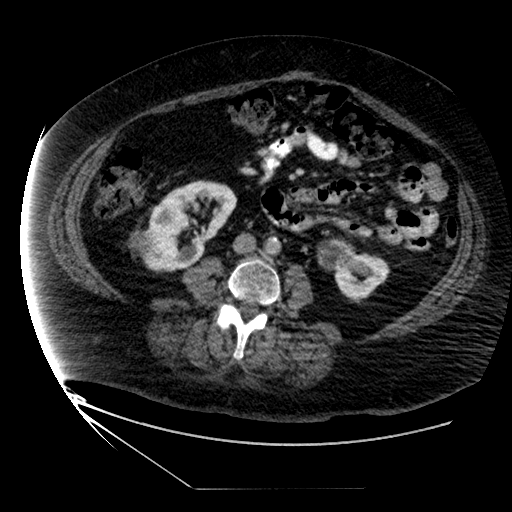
Picture 1: Axial slice of a contrast-enhanced CT, soft-tissue window.
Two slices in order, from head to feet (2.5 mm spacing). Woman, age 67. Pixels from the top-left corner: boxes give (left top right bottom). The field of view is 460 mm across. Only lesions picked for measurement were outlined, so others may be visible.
- Edge of the mass in the right kidney: 26 × 21 mm; box (127 229 151 256)
- Mass in the left kidney: 35 × 30 mm; box (317 238 354 270)
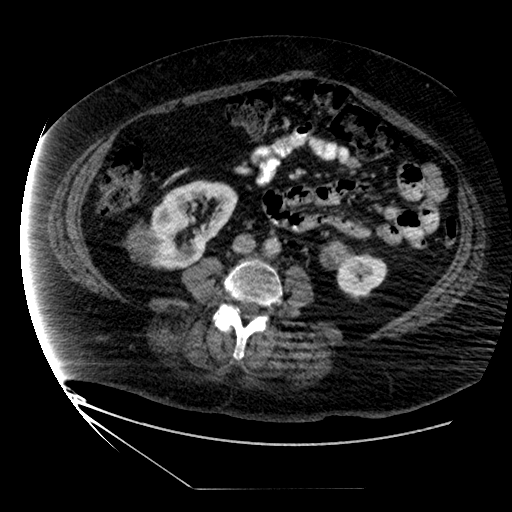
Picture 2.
- Mass in the right kidney: 42 × 30 mm; box (126 218 159 264)
- Mass in the left kidney: 31 × 25 mm; box (319 241 352 269)
The mass in the left kidney proved to be renal cell carcinoma of the clear cell type.